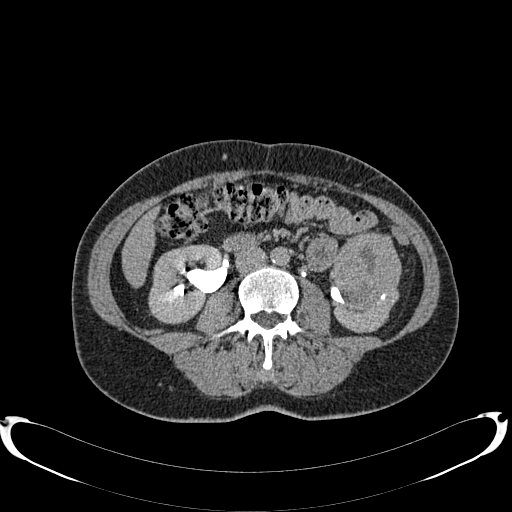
Picture 1: Delayed-phase CT, axial slice, soft-tissue window.
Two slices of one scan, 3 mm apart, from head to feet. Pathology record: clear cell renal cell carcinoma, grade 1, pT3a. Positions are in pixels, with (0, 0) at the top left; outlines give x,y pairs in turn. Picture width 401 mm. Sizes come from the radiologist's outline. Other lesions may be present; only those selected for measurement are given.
[{"finding": "tumor in the left kidney", "details": "58 × 51 mm", "outline": "(360,234,385,235,391,240,399,259,400,276,398,282,369,304,348,299,340,292,333,276,336,257,347,241)"}]
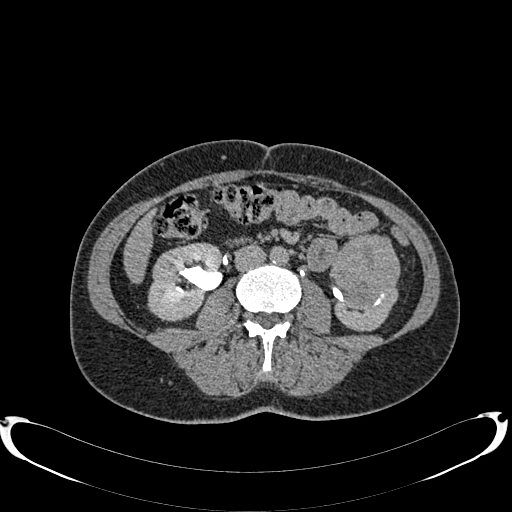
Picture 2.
[{"finding": "tumor in the left kidney", "details": "55 × 51 mm", "outline": "(374,235,386,239,397,257,398,274,391,287,365,304,353,300,340,289,334,276,334,264,343,248,354,237)"}]